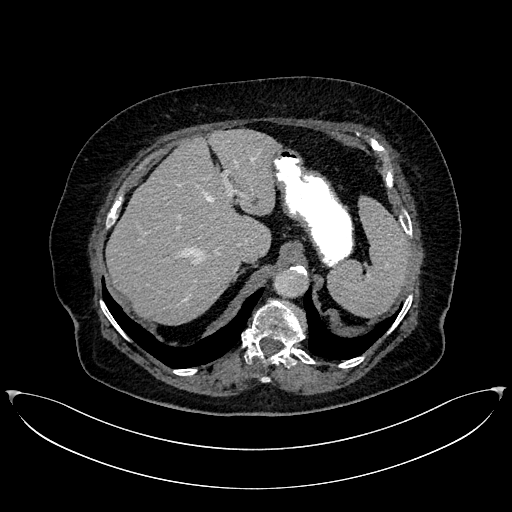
TECHNIQUE: Axial slice of a venous-phase CT, soft-tissue window (W 360, L 60).
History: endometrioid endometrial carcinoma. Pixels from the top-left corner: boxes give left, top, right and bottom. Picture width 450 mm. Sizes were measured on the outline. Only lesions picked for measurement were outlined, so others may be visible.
FINDINGS: Hepatic lesion: 1.0 × 0.8 cm, averaging 35 HU; <box>250 196 259 206</box>.